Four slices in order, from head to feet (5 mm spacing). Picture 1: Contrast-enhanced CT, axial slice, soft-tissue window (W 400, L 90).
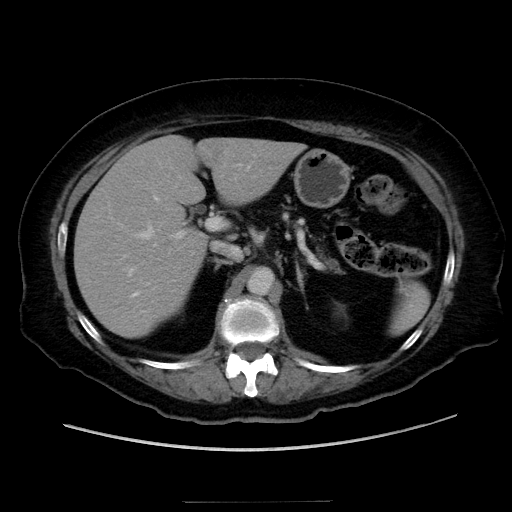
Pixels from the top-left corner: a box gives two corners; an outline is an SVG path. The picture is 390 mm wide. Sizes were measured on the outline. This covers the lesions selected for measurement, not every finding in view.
FINDINGS: Pancreatic lesion: 1.2 cm in long axis, mean 20 HU; box x1=327 y1=259 x2=339 y2=270.
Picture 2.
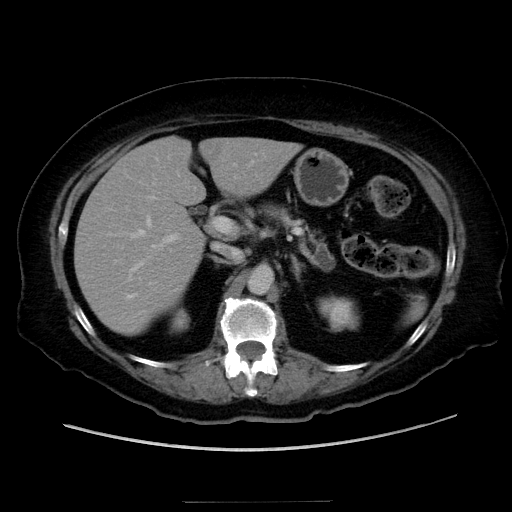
FINDINGS:
1. The picture shows the outer part of the mass in the body of the pancreas, 2.2 × 1.2 cm; outline M263 202L280 204L286 208L287 213L283 218L274 219L263 213L260 209V205Z.
2. Pancreatic lesion: 1.8 × 1.3 cm, about 20 HU; outline M325 250L331 254L335 263V266L332 270L327 272L318 265L315 258V254L317 252Z.
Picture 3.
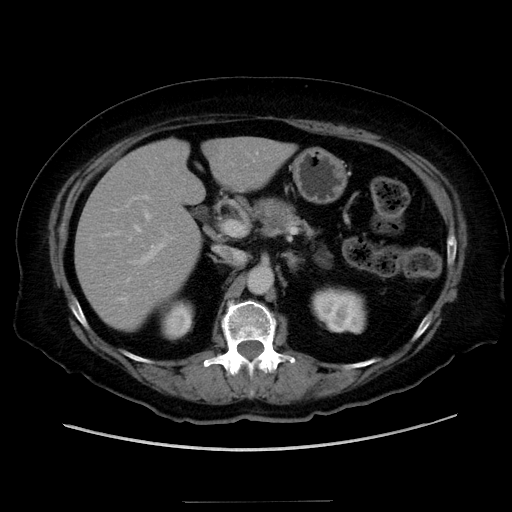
FINDINGS:
1. Mass in the body of the pancreas: 3.3 × 2.3 cm, about 60 HU; outline M263 197H272L289 202L294 210L292 224L283 229H276L264 224L254 213L253 207L255 200Z.
2. The picture shows a pancreatic lesion, 1.9 × 1.4 cm, mean −5 HU; outline M323 246L330 250L332 257L333 265L330 270L320 268L313 259V256L316 251Z.
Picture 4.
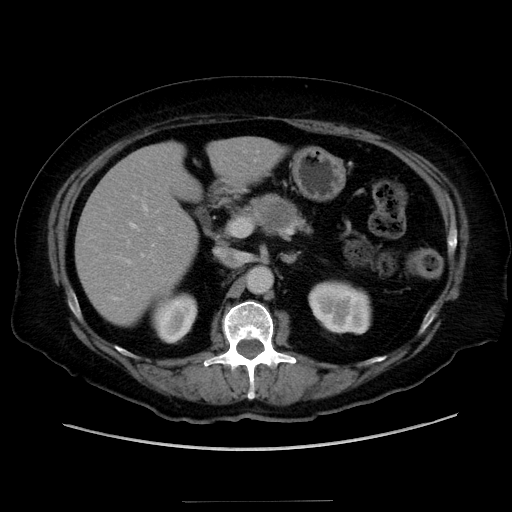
FINDINGS: The picture shows a mass in the body of the pancreas, 3.8 cm in long axis, averaging 65 HU; outline M273 193L292 201L296 207L297 217L287 226L273 228L253 218L250 211L251 201L255 197Z.
IMPRESSION: The mass in the body of the pancreas proved to be pancreatic ductal adenocarcinoma.